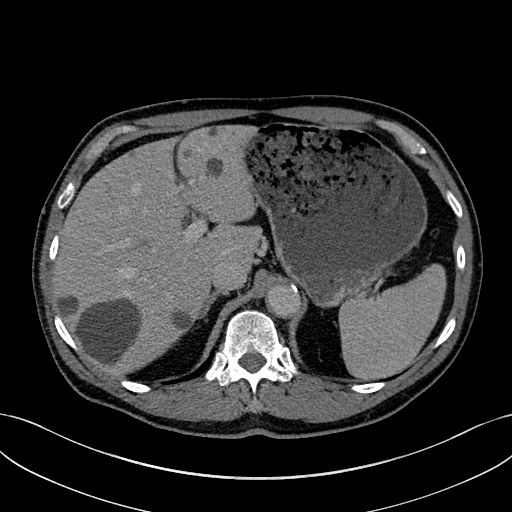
Picture 1: Venous-phase CT, axial slice, soft-tissue window.
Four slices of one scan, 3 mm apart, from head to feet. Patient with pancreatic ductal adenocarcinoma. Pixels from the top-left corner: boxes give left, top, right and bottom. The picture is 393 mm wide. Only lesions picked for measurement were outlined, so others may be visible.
- Edge of the tumor in the tail of the pancreas: 1.1 × 0.6 cm; <box>385 268 398 276</box>
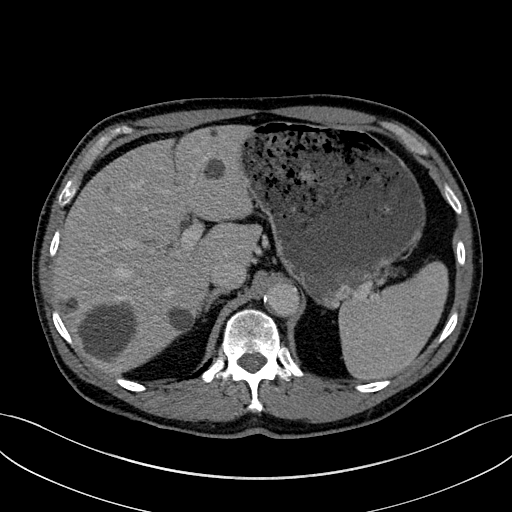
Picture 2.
- Edge of the tumor in the tail of the pancreas: 1.7 cm in long axis; <box>385 267 406 277</box>
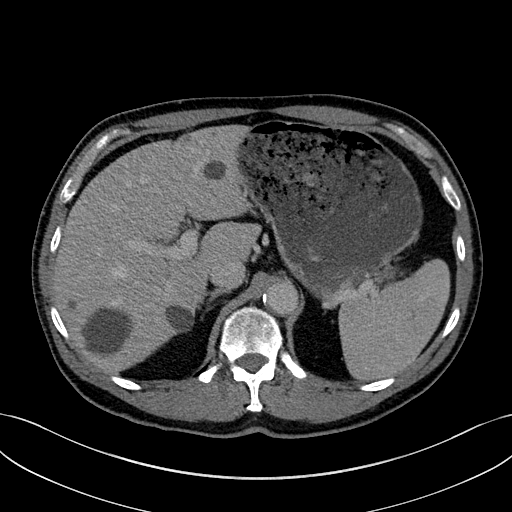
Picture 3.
- Outer part of the tumor in the tail of the pancreas: 2.4 × 1.2 cm; <box>375 265 405 283</box>
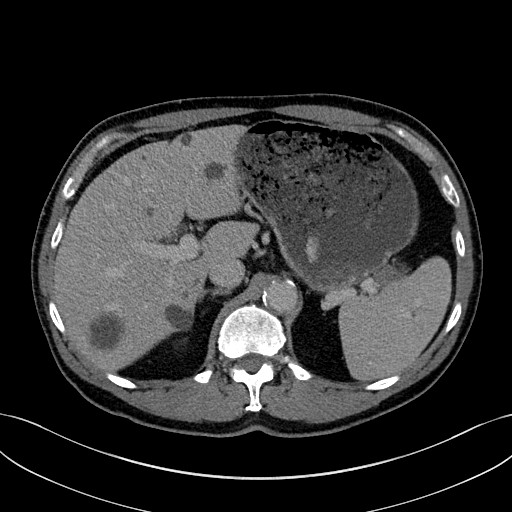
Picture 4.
- Outer part of the tumor in the tail of the pancreas: 2.5 × 1.7 cm; <box>374 263 406 287</box>